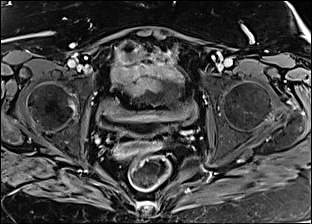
Picture 1: Axial slice of a post-contrast fat-suppressed T1-weighted MRI.
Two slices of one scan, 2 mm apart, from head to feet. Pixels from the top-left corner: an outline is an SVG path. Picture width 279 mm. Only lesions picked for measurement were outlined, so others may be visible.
Edge of the uterus: 38 × 14 mm; outline M130 141H144L154 144L149 149L124 159H117L114 156V150L117 145Z.
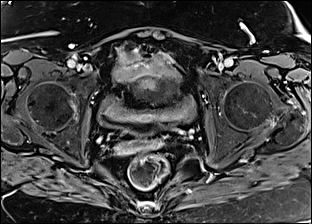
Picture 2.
Outer part of the uterus: 36 × 14 mm; outline M150 140L152 142L143 150L128 155H118L114 151L115 144L124 141Z.